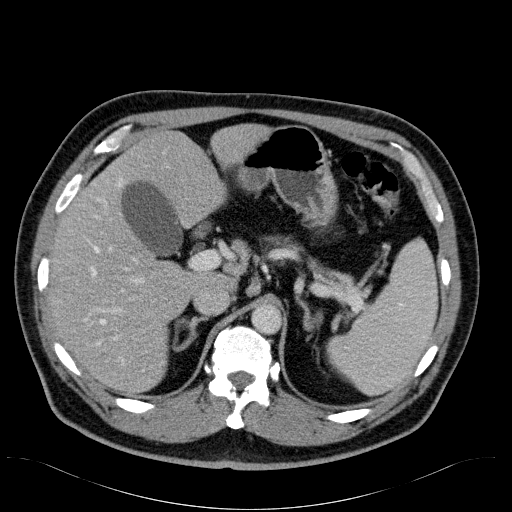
Picture 1: Contrast-enhanced CT, axial slice, soft-tissue window (W 350, L 50).
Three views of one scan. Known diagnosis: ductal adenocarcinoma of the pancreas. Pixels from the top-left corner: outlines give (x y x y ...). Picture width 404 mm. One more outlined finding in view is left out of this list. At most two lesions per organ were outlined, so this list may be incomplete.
FINDINGS: A lymph node is seen (1.9 cm in short axis); outline (238 237 246 237 250 239 252 245 248 269 246 273 240 276 232 276 223 271 224 266 227 263 238 262 239 257 234 253 232 243).
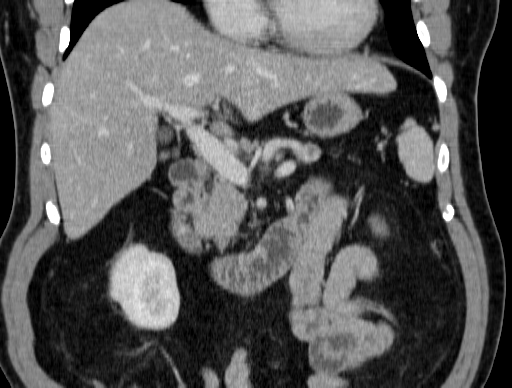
Picture 2: Coronal reformat of a contrast-enhanced CT, soft-tissue window.
FINDINGS:
1. Lymph node (part 1 of 2): 1.1 cm in short axis; outline (208 124 228 124 237 130 237 134 233 136 219 136 210 132).
2. The picture shows a lymph node (part 2 of 2), 1.1 cm in short axis; outline (240 137 246 137 250 139 252 145 252 155 247 155 238 145 233 144 237 142 236 139).
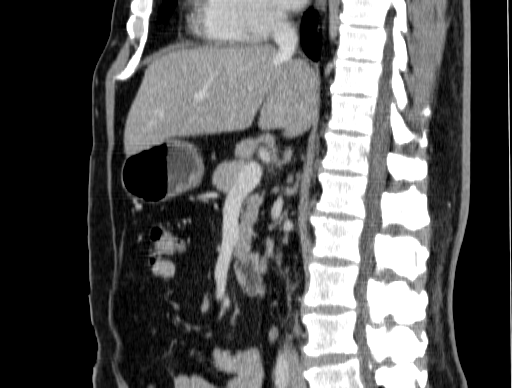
Picture 3: Sagittal reformat of a contrast-enhanced CT, soft-tissue window.
FINDINGS: The picture shows a lymph node, 3.6 × 1.4 cm; outline (260 131 267 131 275 137 274 142 258 145 250 155 234 155 237 141 244 137 257 137).
Whole lymph node: 3.3 × 1.9 × 2.5 cm (long axis, short axis, height); volume about 7.1 mL.